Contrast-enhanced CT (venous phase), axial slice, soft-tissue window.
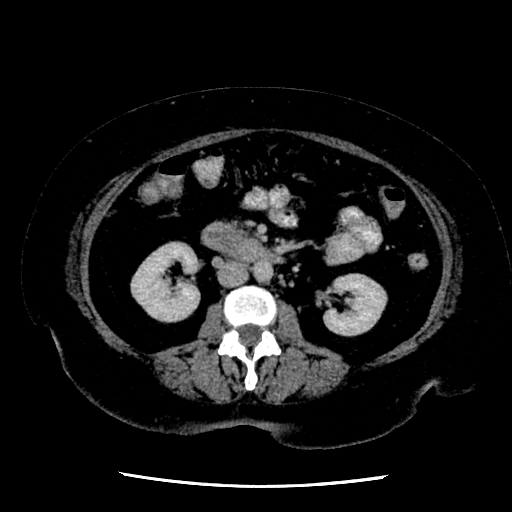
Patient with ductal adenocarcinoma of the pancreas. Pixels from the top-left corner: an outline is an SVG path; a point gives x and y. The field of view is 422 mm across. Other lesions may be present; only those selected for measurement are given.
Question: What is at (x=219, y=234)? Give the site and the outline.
Answer: Pancreatic head mass, 2.3 × 2.0 cm; outline M219 226L234 227L239 234V242L237 247L232 249L219 248L213 239L215 228Z.